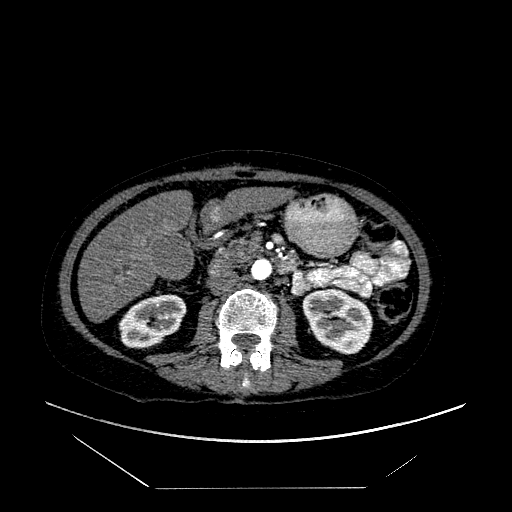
Axial slice of an arterial-phase CT, soft-tissue window (W 300, L 70).
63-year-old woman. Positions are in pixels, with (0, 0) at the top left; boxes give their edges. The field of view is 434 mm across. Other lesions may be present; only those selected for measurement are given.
Selected for measurement:
- Tumor in the pancreas: 3.3 × 1.7 cm, about 45 HU; box (left=224, top=243, right=262, bottom=262)